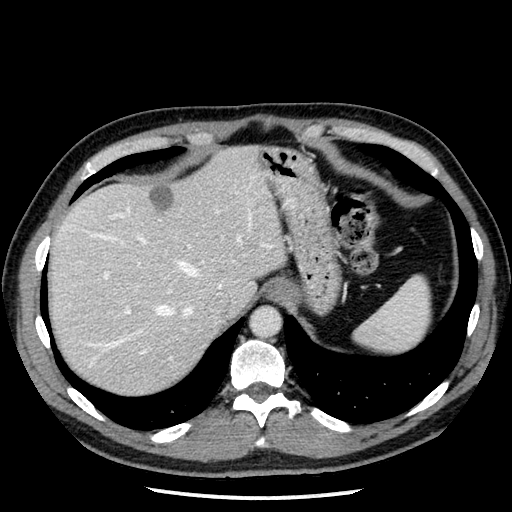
Picture 1: Venous-phase CT, axial slice, soft-tissue window (W 350, L 50).
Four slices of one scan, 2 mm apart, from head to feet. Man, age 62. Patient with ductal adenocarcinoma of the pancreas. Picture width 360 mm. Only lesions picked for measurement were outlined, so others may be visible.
- Hepatic lesion: 22 mm in long axis, about 45 HU
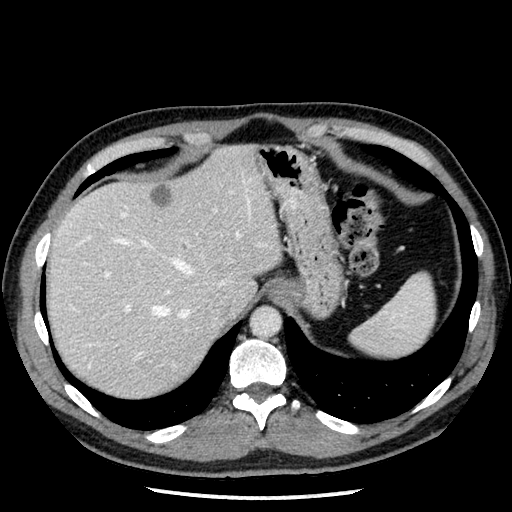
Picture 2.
- Hepatic lesion: 19 × 16 mm, averaging 45 HU
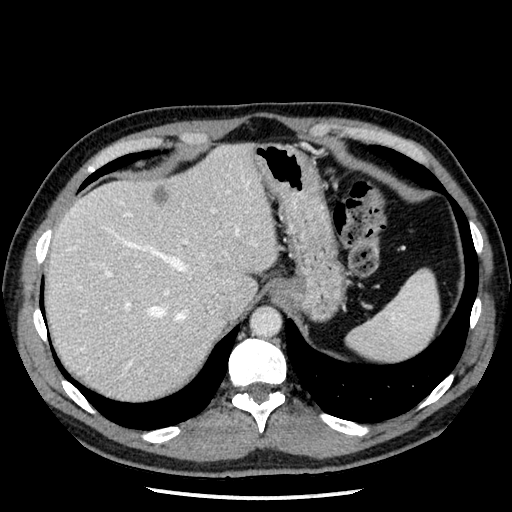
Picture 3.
- Hepatic lesion: 16 × 13 mm, about 60 HU
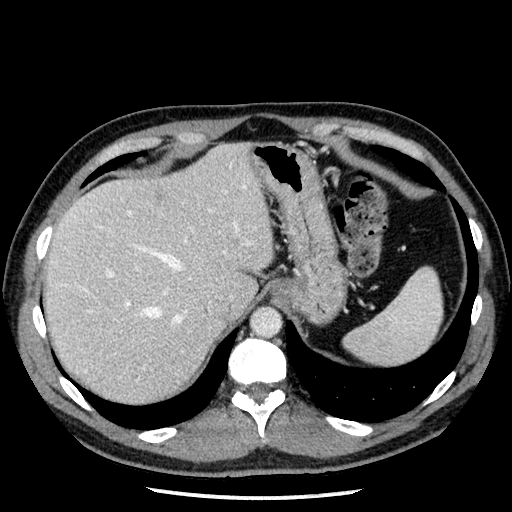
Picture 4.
- Outer part of the hepatic lesion: 10 mm in long axis